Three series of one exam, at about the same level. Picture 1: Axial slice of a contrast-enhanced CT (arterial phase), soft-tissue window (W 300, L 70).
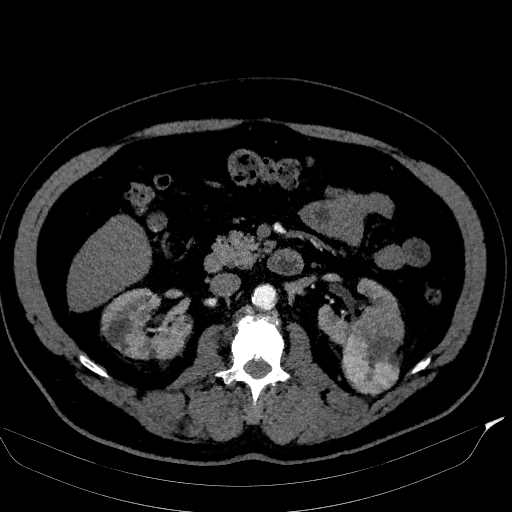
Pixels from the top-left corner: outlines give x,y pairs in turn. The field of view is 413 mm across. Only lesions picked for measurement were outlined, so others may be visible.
- Left renal mass: 7.8 cm in long axis, averaging 55 HU; outline (389,301,398,306,403,324,402,342,396,350,399,373,392,386,374,394,363,393,352,387,345,377,342,361,344,346,364,309,375,302)
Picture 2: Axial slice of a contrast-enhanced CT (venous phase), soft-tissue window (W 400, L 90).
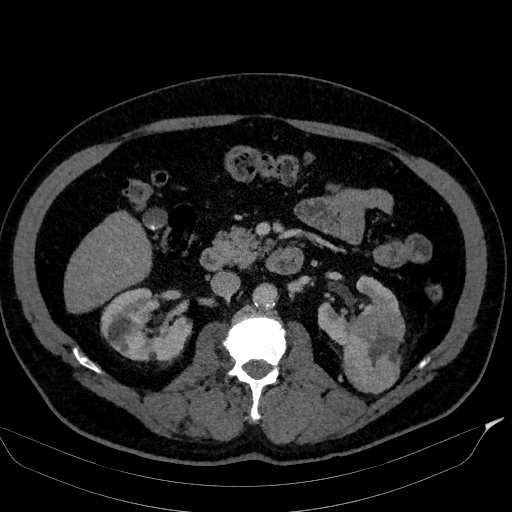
- Left renal mass: 7.5 cm in long axis, mean 65 HU; outline (375,302,391,303,397,306,404,324,402,339,397,349,400,361,398,375,383,390,365,392,355,388,345,373,343,331,365,305)
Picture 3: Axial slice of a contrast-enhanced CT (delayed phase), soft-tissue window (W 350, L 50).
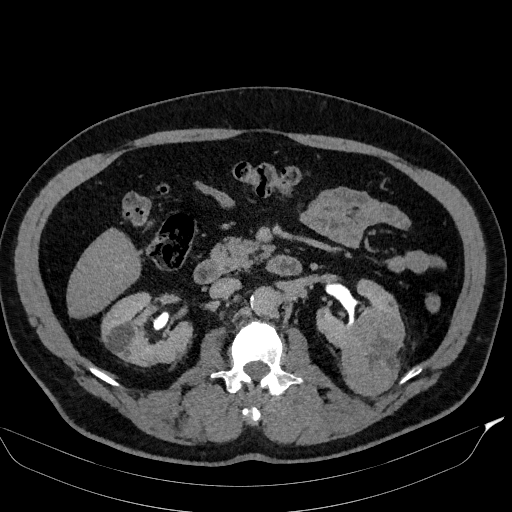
- Left renal mass: 7.5 × 5.2 cm, about 40 HU; outline (384,305,394,308,403,323,403,336,397,351,398,373,385,390,376,394,358,393,349,387,343,376,339,335,345,324,367,309)
Mean attenuation of the left renal mass: 55 HU on picture 1 (arterial phase), 65 HU on picture 2 (venous phase) and 40 HU on picture 3 (delayed phase).
The left renal mass proved to be renal cell carcinoma of the clear cell type.